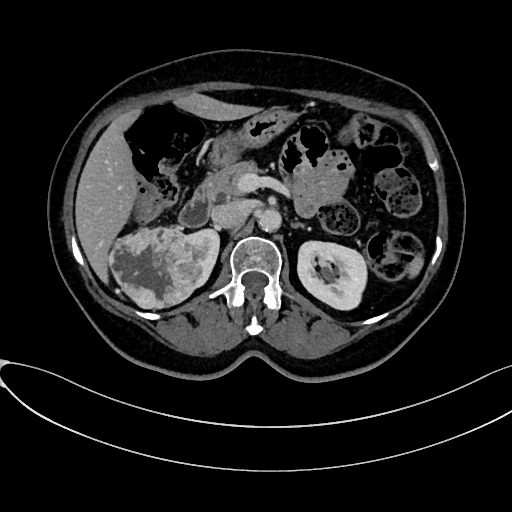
Contrast-enhanced CT (venous phase), axial slice, soft-tissue window (W 450, L 110).
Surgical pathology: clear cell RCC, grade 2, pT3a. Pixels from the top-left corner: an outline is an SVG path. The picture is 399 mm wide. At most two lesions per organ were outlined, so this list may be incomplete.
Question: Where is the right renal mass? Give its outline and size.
Answer: Outline M158 228L177 230L190 241L192 258L197 266V275L190 294L179 303L167 307L143 308L125 294L116 281L109 264L111 250L117 244L138 233Z, 7.1 × 6.6 cm, averaging 105 HU.